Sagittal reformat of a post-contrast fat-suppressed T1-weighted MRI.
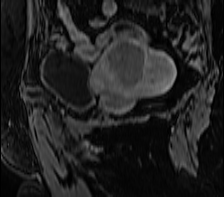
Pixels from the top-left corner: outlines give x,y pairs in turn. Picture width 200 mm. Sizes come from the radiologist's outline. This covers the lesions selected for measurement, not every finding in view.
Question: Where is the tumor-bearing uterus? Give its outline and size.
Answer: Outline (118,34,130,34,148,46,167,52,176,68,175,80,169,91,138,99,130,111,125,113,101,111,101,94,92,90,89,84,96,60), 80 × 67 mm.
Pathology of the tumor in the uterus: endometrioid adenocarcinoma of the endometrium.